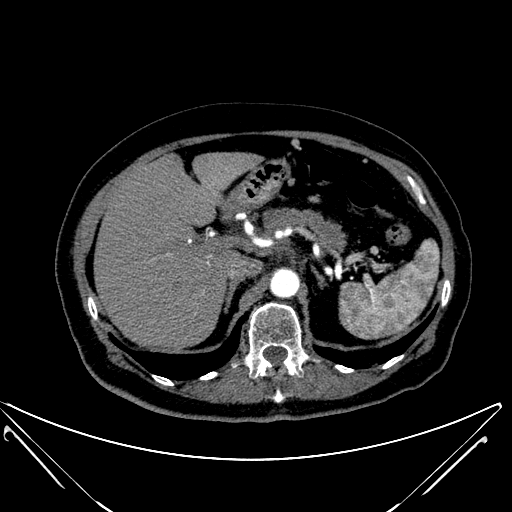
Contrast-enhanced CT, axial slice, soft-tissue window (W 300, L 70).
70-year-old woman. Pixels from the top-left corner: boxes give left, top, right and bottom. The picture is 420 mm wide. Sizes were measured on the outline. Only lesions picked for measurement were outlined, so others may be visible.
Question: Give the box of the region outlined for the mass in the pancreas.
Answer: <box>263 210 274 220</box>.